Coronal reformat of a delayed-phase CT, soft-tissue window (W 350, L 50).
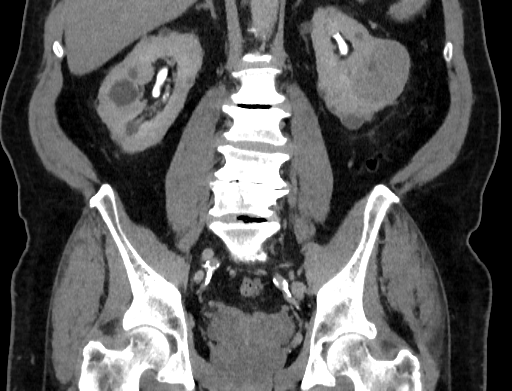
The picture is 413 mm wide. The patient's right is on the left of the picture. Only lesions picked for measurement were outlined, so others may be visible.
The picture shows a tumor in the left kidney, 6.6 cm in long axis, mean 50 HU.
The tumor in the left kidney proved to be clear cell RCC.